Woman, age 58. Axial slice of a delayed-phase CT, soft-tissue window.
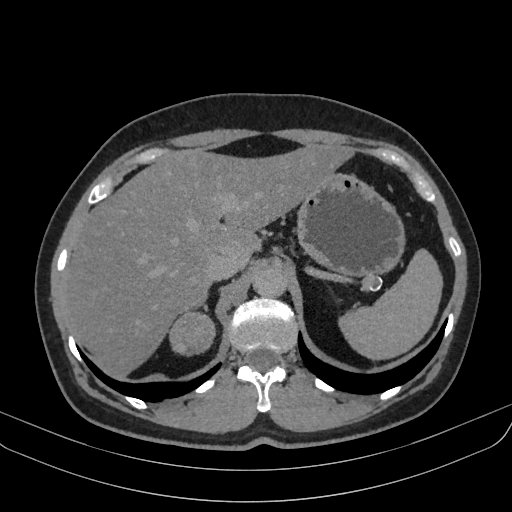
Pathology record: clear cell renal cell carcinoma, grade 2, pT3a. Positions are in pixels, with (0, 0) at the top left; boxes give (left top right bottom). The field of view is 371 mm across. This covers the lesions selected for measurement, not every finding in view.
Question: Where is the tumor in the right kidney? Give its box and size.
Answer: Box (169 312 214 354), 35 × 31 mm.